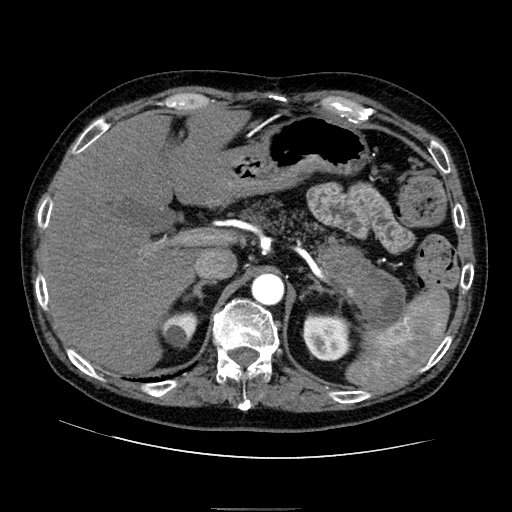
Axial slice of a contrast-enhanced CT (arterial phase), soft-tissue window (W 360, L 60).
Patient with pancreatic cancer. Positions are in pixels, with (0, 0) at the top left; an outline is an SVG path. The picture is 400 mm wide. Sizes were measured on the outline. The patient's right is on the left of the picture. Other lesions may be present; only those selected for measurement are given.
Measured lesion:
- Pancreatic mass: 82 × 41 mm, averaging 40 HU; outline M334 243L351 246L372 265L400 282L405 302L396 323L378 329L365 322L357 305L321 268L319 257L324 245Z